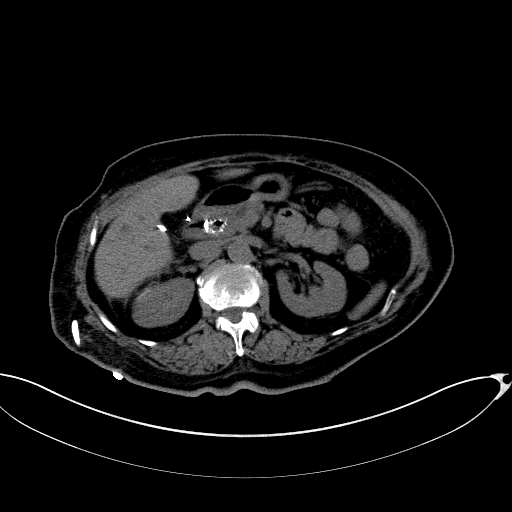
Picture 1: Axial slice of a CT without IV contrast, soft-tissue window (W 300, L 70), mean of 3 thin slices.
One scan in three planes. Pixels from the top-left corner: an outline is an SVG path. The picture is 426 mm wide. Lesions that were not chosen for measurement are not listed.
A tumor in the pancreas is seen (3.0 × 1.6 cm, averaging 25 HU); outline M247 201H253L259 203L254 217L245 224L235 226L228 222L226 217L227 213L234 207Z.
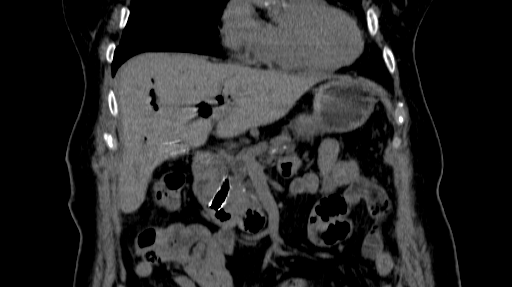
Picture 2: Coronal reformat of a CT without IV contrast, soft-tissue window (W 300, L 70).
A tumor in the pancreas is seen (4.5 × 2.5 cm, averaging 25 HU); outline M220 160H246L255 162L248 165L246 169L248 185L247 189L254 194L253 197L246 198L251 203L248 206L224 205V198L229 195L234 170L229 163Z.
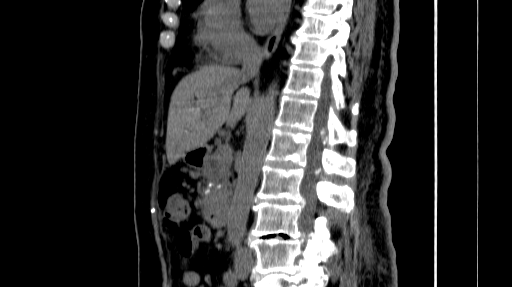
Picture 3: CT without IV contrast, sagittal reformat, soft-tissue window (W 300, L 70).
A tumor in the pancreas is seen (4.4 cm in long axis, mean 35 HU); outline M208 160H227L229 166L224 185L227 189L218 197L222 199V206L201 205L207 183L204 175V163Z.
In three dimensions the tumor in the pancreas is 3.0 × 1.6 × 3.9 cm (long axis, short axis, height), with a volume near 10 mL.